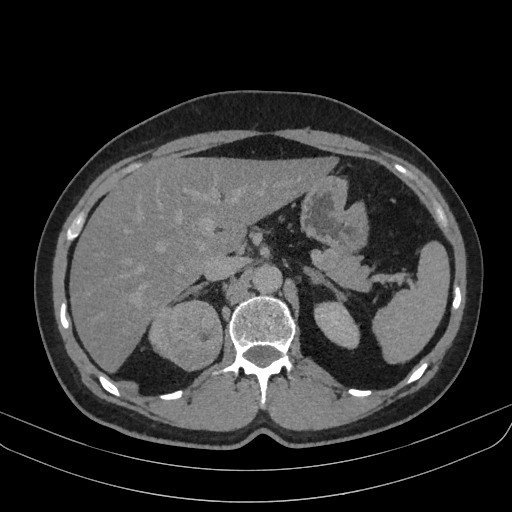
Picture 1: Delayed-phase CT, axial slice, soft-tissue window (W 400, L 50).
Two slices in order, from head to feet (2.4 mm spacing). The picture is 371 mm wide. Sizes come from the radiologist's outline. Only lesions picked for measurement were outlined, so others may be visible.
- Right renal mass: 50 × 46 mm
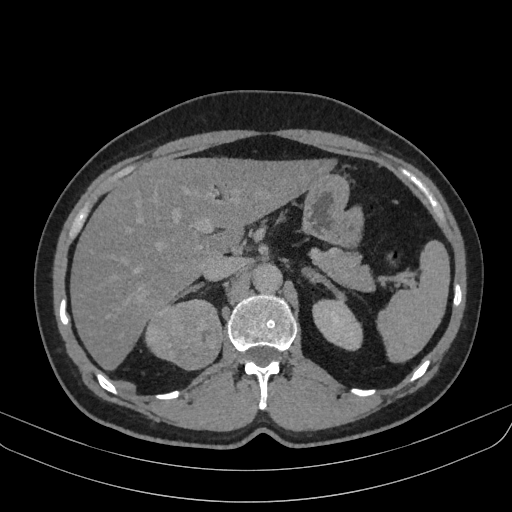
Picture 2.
- Right renal mass: 50 × 45 mm
Pathology of the right renal mass: clear cell RCC.